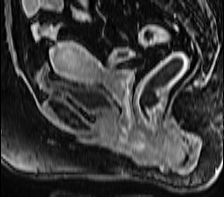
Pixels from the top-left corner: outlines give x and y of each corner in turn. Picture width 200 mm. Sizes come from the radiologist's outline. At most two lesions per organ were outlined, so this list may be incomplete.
FINDINGS: Uterus (wall and tumor together): 74 × 35 mm; <outline>55 40 73 40 85 47 103 66 111 72 127 74 126 79 116 84 103 80 67 80 54 71 49 49</outline>.
IMPRESSION: Pathology of the tumor in the uterus: endometrioid endometrial carcinoma.
Post-contrast fat-suppressed T1-weighted MRI, sagittal reformat.